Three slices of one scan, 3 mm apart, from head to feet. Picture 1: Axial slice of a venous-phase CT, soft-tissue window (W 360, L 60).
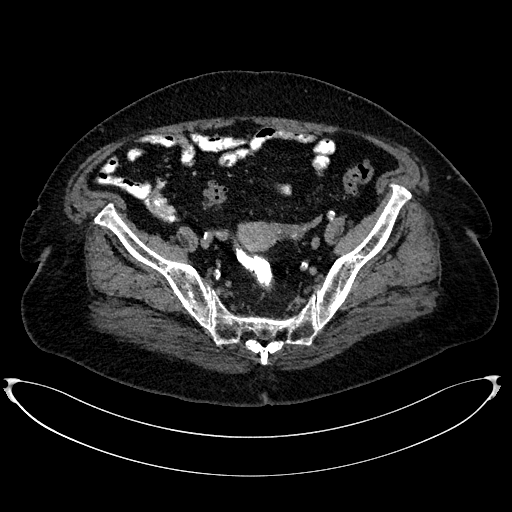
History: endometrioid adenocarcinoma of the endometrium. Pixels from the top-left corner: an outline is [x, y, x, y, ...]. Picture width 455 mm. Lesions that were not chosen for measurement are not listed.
- Tumor-bearing uterus: 36 × 27 mm, averaging 75 HU; outline [247, 222, 263, 222, 276, 228, 277, 237, 274, 244, 266, 249, 260, 251, 253, 251, 243, 246, 239, 238, 238, 228, 239, 225]
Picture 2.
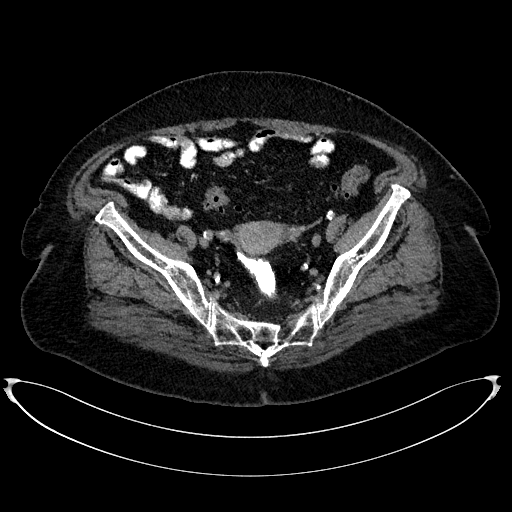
- Tumor-bearing uterus: 41 × 30 mm, about 70 HU; outline [256, 221, 269, 221, 280, 224, 282, 233, 275, 245, 269, 250, 261, 254, 252, 254, 246, 252, 238, 240, 237, 228, 239, 225]
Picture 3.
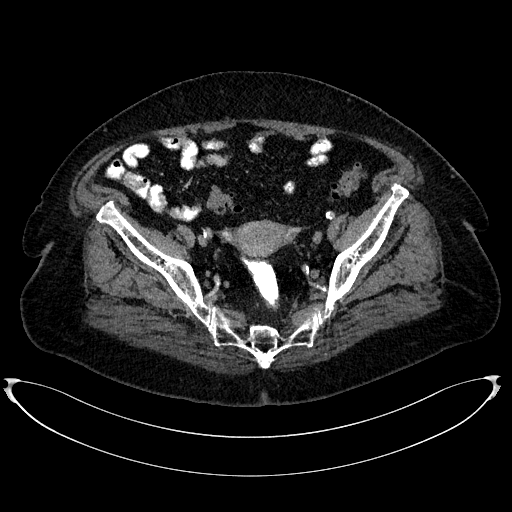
- Tumor-bearing uterus: 44 × 32 mm, mean 70 HU; outline [263, 220, 283, 226, 284, 230, 283, 241, 278, 248, 266, 255, 256, 256, 243, 251, 237, 242, 236, 235, 238, 228, 249, 222]